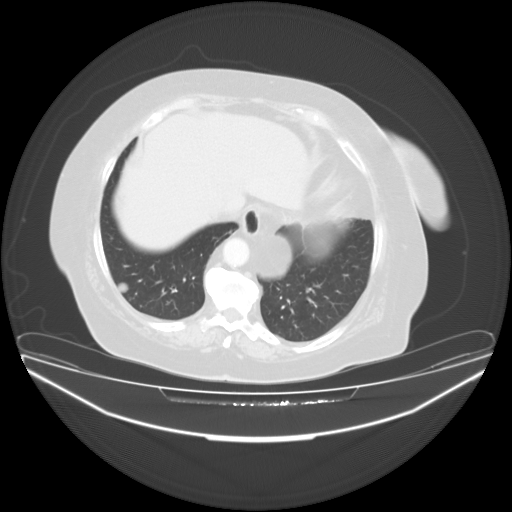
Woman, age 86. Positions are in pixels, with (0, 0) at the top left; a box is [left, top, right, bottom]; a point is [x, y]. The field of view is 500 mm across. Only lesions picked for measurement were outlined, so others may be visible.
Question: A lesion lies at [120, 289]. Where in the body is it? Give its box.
Answer: Metastasis in the right lung, 11 mm in long axis; box [117, 282, 127, 292].
Axial slice of a CT through the chest, lung window.